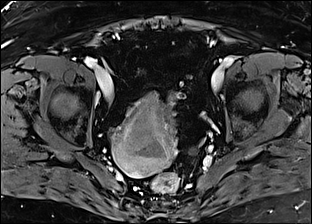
Picture 1: Post-contrast fat-suppressed T1-weighted MRI, axial slice.
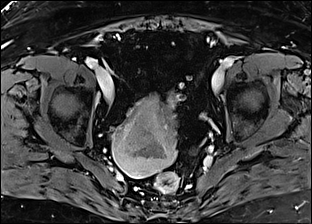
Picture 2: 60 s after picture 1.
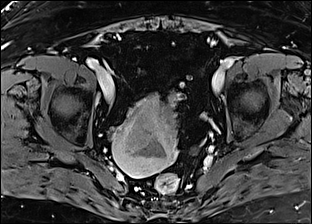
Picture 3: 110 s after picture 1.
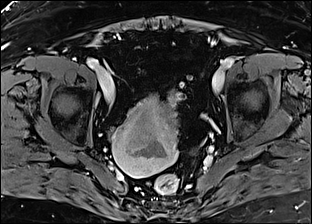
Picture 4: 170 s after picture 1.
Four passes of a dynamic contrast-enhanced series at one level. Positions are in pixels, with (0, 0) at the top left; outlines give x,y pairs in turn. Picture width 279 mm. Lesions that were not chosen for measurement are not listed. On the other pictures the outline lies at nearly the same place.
[{"finding": "tumor-bearing uterus", "details": "7.8 cm in long axis", "outline": "(155,93,174,132,176,153,173,162,149,176,134,177,121,170,115,161,111,139,115,129,125,120,128,109,146,94)"}]
The tumor in the uterus proved to be endometrioid adenocarcinoma of the endometrium.